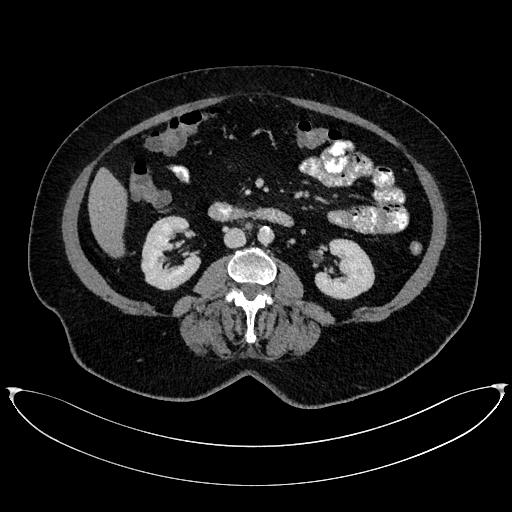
Picture 1: Contrast-enhanced CT (venous phase), axial slice, soft-tissue window (W 350, L 50).
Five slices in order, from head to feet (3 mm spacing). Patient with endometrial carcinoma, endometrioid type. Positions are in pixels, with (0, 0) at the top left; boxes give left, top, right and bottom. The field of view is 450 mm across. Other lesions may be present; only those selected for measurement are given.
Selected for measurement:
- Outer part of the para-aortic lymph node: 0.8 × 0.6 cm; <box>245 223 252 229</box>
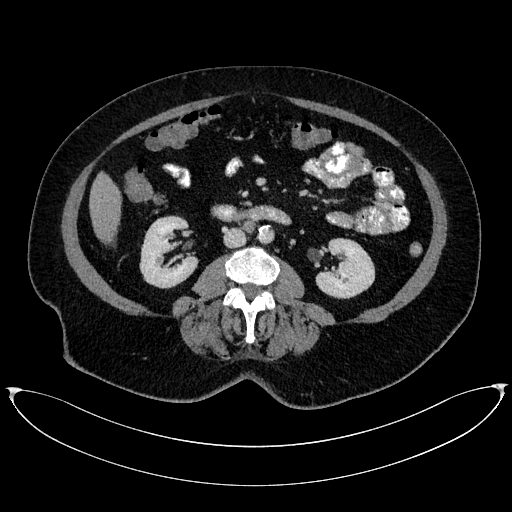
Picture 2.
- Para-aortic lymph node: 1.1 × 1.1 cm, about 60 HU; <box>243 221 255 232</box>
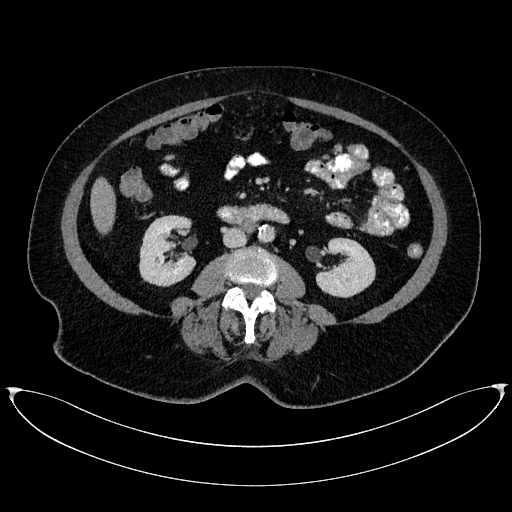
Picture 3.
- Para-aortic lymph node: 1.3 cm in short axis, averaging 60 HU; <box>241 219 255 233</box>
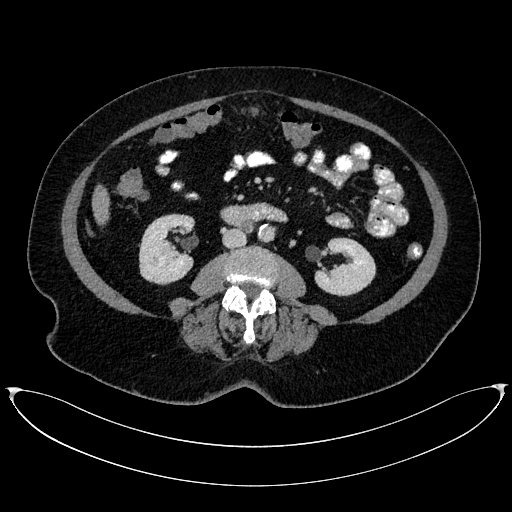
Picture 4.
- Para-aortic lymph node: 1.1 × 0.9 cm, mean 60 HU; <box>243 220 253 232</box>
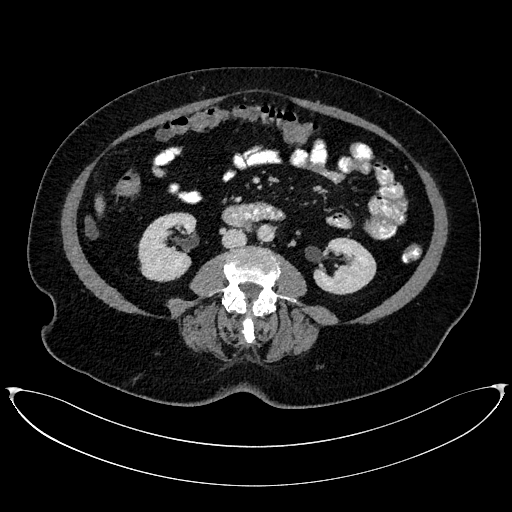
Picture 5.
- Edge of the para-aortic lymph node: 0.6 cm in short axis; <box>245 223 252 231</box>